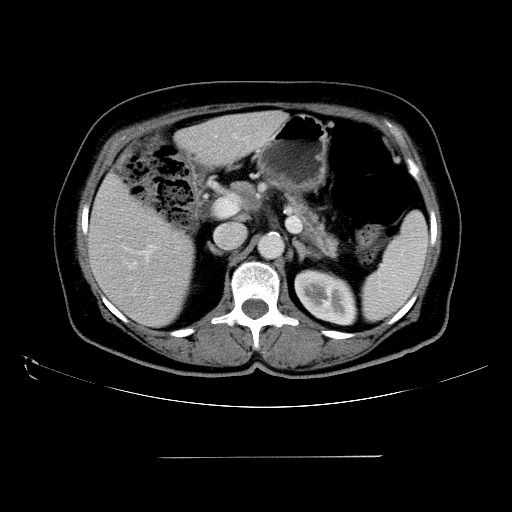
Axial slice of a contrast-enhanced CT, soft-tissue window (W 300, L 70), mean of 3 thin slices.
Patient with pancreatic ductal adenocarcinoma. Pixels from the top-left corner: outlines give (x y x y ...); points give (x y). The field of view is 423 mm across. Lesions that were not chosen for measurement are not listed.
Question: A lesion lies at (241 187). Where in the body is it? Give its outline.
Answer: Mesenteric lymph node, 31 × 17 mm; outline (237 180 252 182 260 204 259 208 252 210 245 210 239 194 232 191 230 188 230 183).